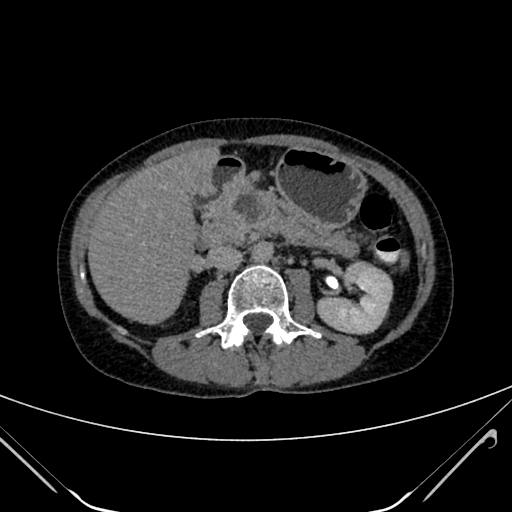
Picture 1: Axial slice of a contrast-enhanced CT, soft-tissue window.
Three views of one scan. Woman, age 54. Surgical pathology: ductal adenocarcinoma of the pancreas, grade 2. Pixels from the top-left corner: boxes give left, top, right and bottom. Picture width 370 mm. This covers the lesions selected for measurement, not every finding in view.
[{"finding": "pancreatic head mass", "details": "28 × 26 mm", "box": "<box>231 190 269 223</box>"}]
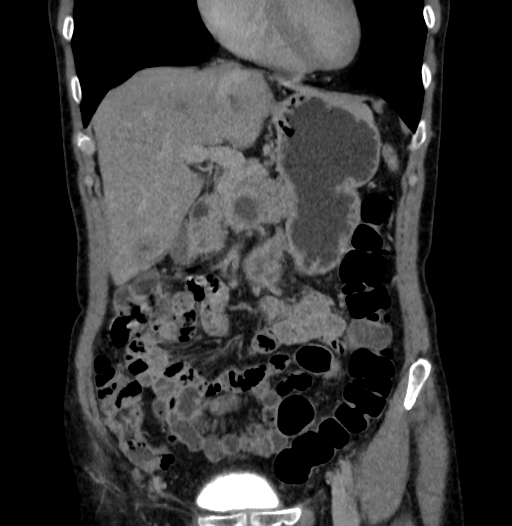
Picture 2: Coronal reformat of a contrast-enhanced CT, soft-tissue window.
[{"finding": "pancreatic head mass", "details": "28 mm in long axis", "box": "<box>231 192 269 225</box>"}]
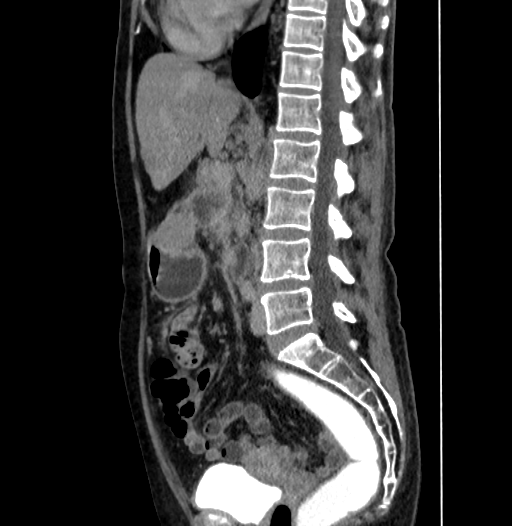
Picture 3: Sagittal reformat of a contrast-enhanced CT, soft-tissue window.
[{"finding": "pancreatic head mass", "details": "28 mm in long axis", "box": "<box>188 192 223 225</box>"}]
In three dimensions the pancreatic head mass is 28 × 26 mm across and 24 mm from top to bottom, with a volume near 8.2 mL.